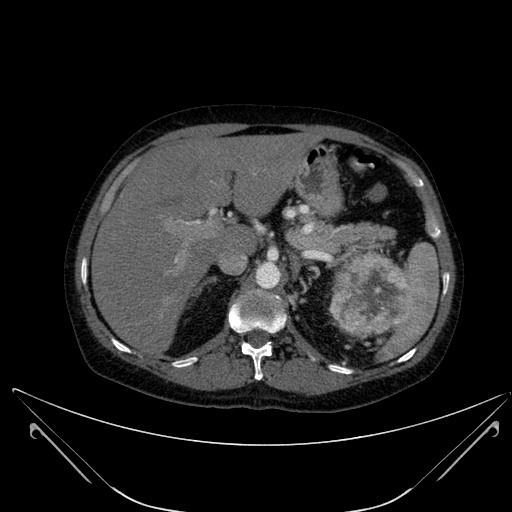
Picture 1: Contrast-enhanced CT, axial slice, soft-tissue window, mean of 3 thin slices.
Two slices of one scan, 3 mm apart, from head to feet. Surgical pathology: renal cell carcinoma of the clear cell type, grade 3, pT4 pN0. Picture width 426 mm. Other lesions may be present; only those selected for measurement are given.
Left renal mass: 73 mm in long axis.
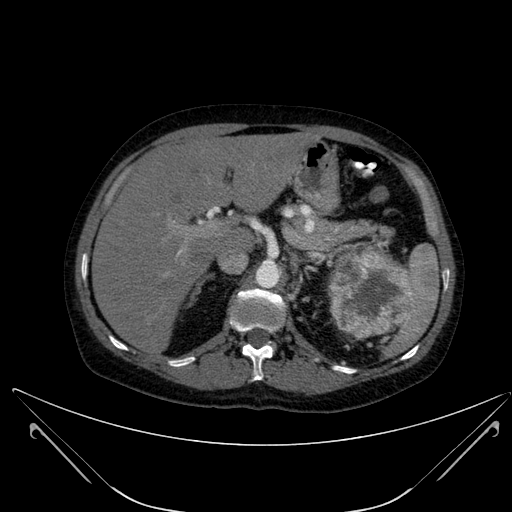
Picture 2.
A left renal mass is seen (79 × 76 mm).